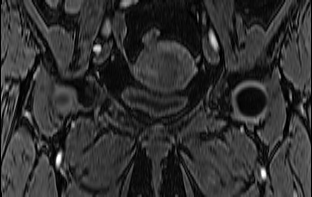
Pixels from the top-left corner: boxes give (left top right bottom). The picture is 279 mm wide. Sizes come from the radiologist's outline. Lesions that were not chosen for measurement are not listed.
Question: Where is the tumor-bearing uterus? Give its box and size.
Answer: Box (129 40 197 93), 6.1 cm in long axis.
Pathology of the tumor in the uterus: endometrioid endometrial carcinoma.
Post-contrast fat-suppressed T1-weighted MRI, coronal reformat.